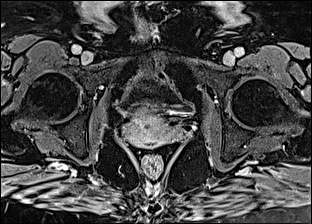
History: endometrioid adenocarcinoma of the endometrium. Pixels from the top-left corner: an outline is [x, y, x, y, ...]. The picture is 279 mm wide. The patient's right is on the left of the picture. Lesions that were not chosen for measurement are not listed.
- Outer part of the uterus: 51 mm in long axis; outline [152, 114, 173, 126, 177, 135, 176, 140, 154, 148, 142, 148, 131, 144, 121, 131, 123, 124, 132, 118]
Post-contrast fat-suppressed T1-weighted MRI, axial slice.